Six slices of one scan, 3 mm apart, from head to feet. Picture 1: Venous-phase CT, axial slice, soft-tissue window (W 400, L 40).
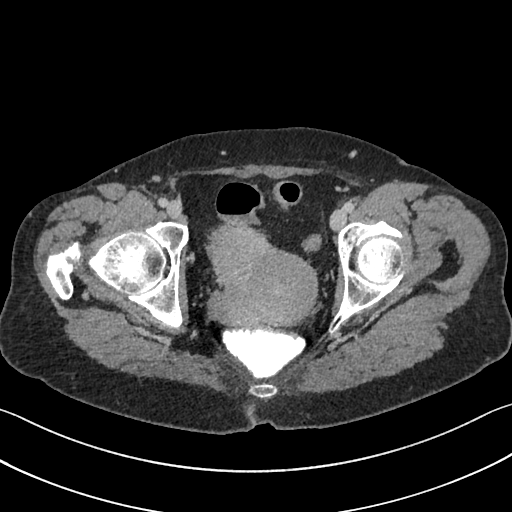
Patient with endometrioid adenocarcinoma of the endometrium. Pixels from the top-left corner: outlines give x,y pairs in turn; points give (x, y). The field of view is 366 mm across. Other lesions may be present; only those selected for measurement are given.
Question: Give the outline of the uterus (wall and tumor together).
Answer: Outline (229,224,249,228,262,234,271,245,297,256,308,263,317,278,316,299,308,317,296,324,280,326,258,320,244,312,220,285,207,252,207,240,210,233,218,227), 92 × 55 mm, about 75 HU.
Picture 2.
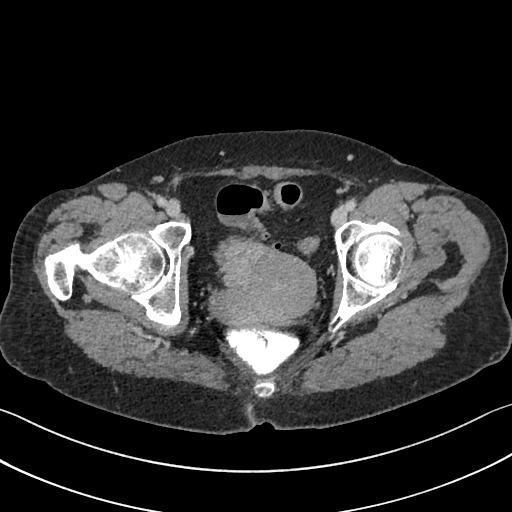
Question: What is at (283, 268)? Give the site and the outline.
Answer: Uterus (wall and tumor together), 80 mm in long axis, about 65 HU; outline (232,238,242,238,269,245,303,260,311,267,317,281,313,306,305,315,289,321,275,321,256,315,229,290,217,261,219,247).
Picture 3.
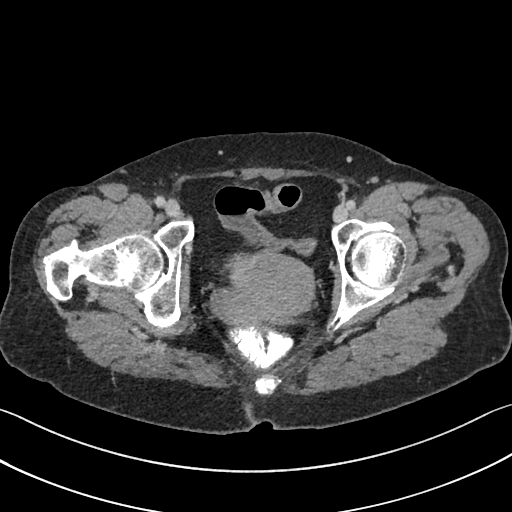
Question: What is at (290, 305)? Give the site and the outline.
Answer: Uterus, 68 mm in long axis, about 60 HU; outline (247,251,280,253,304,262,314,276,315,293,311,308,291,318,273,317,257,310,231,283,228,273,229,259).
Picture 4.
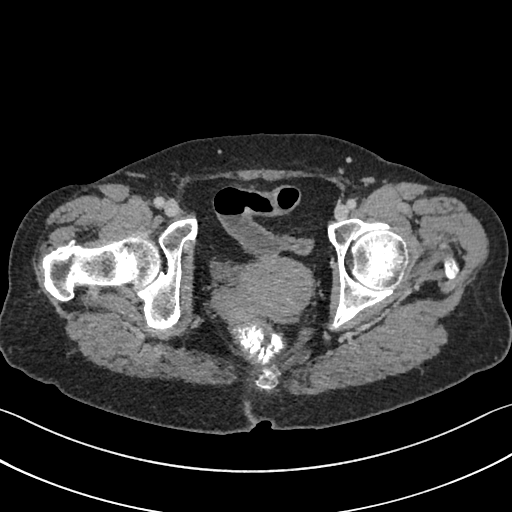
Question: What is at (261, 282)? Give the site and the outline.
Answer: Edge of the uterus, 55 × 40 mm; outline (272,255,296,261,309,270,312,279,309,302,303,311,295,314,280,315,264,308,239,287,237,277,240,267,258,258).
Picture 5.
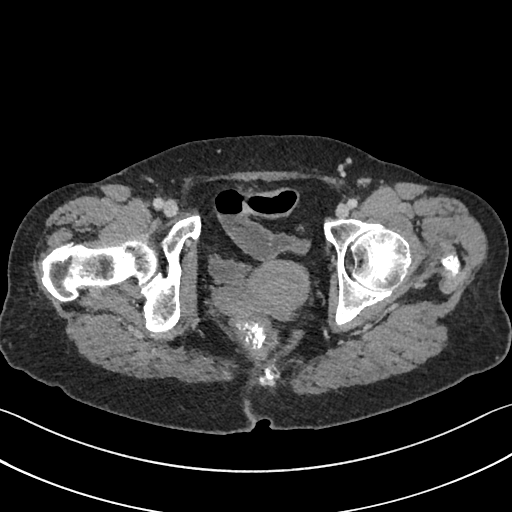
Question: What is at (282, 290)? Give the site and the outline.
Answer: Outer part of the uterus, 45 × 36 mm; outline (277,259,295,263,303,268,308,279,308,290,301,306,292,310,279,310,265,305,250,295,246,281,255,266).
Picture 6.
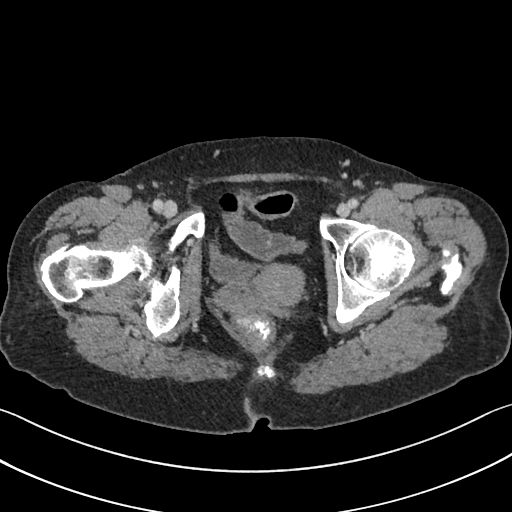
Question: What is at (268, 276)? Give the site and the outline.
Answer: Outer part of the uterus, 39 × 32 mm; outline (273,263,293,265,304,274,304,289,297,302,285,306,273,305,254,294,252,289,253,277,263,267).